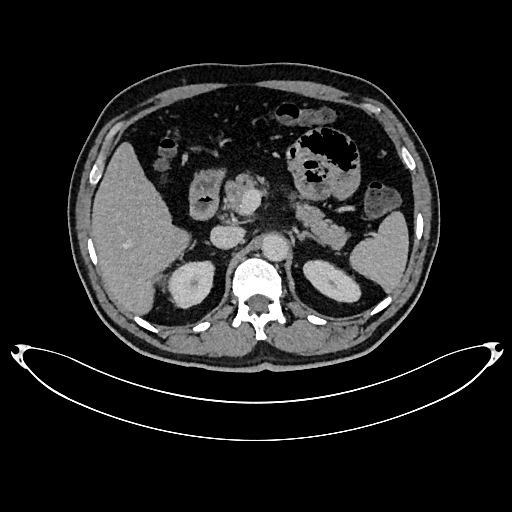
Picture 1: Axial slice of a contrast-enhanced CT (venous phase), soft-tissue window.
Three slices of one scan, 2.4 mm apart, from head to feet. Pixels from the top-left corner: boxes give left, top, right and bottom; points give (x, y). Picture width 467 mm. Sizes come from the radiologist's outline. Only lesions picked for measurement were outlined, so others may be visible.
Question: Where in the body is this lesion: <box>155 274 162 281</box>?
Answer: Outer part of the mass in the right kidney, 7 × 6 mm.
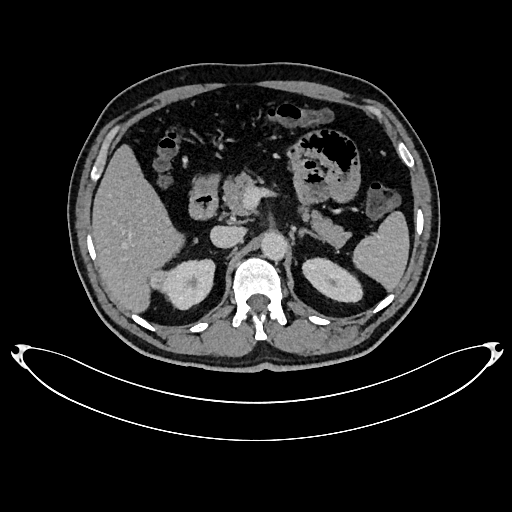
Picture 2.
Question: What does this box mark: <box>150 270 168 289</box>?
Answer: Outer part of the mass in the right kidney, 19 × 17 mm.
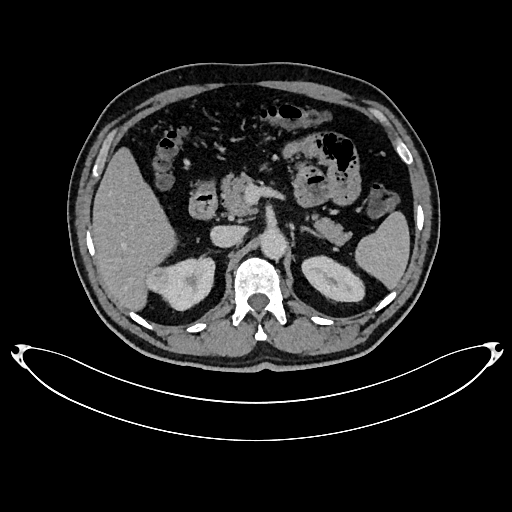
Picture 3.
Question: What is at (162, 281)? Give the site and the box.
Answer: Mass in the right kidney, 25 mm in long axis; <box>146 268 170 292</box>.
Pathology of the mass in the right kidney: renal cell carcinoma of the clear cell type.